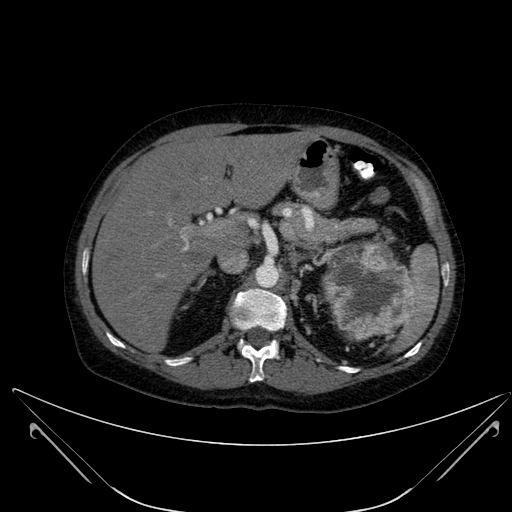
Picture 1: Axial slice of a contrast-enhanced CT, soft-tissue window (W 450, L 110), mean of 3 thin slices. 426 mm wide.
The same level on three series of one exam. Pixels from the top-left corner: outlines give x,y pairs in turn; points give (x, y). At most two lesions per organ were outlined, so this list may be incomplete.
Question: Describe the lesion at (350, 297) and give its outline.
Answer: Mass in the left kidney, 8.6 × 8.0 cm, about 75 HU; outline (356,241,370,241,390,248,405,265,413,289,414,309,408,321,390,333,350,341,340,334,325,298,322,281,340,247).
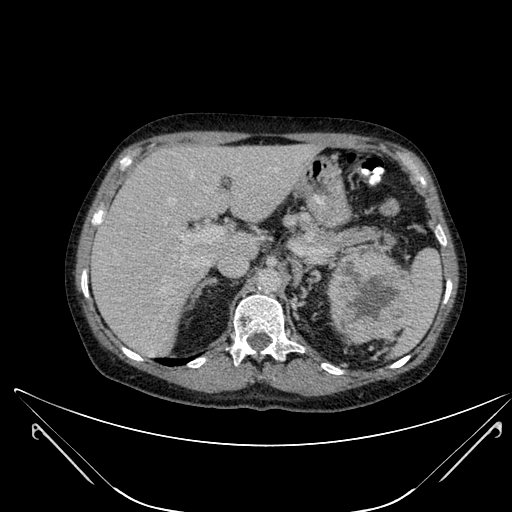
Picture 2: Axial slice of a contrast-enhanced CT (venous phase), soft-tissue window (W 350, L 50). 425 mm wide.
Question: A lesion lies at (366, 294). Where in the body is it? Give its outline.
Answer: Mass in the left kidney, 7.8 × 7.2 cm, mean 70 HU; outline (367,250,390,257,407,273,412,288,413,306,408,320,397,332,358,343,346,339,335,324,328,288,335,268,344,254).
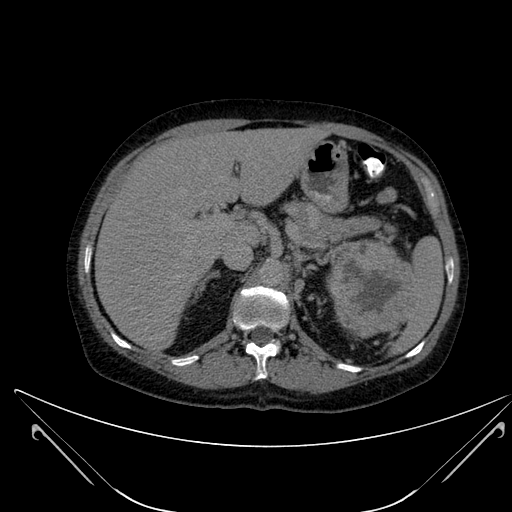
Picture 3: Axial slice of a delayed-phase CT, soft-tissue window (W 400, L 90), mean of 3 thin slices. 423 mm wide.
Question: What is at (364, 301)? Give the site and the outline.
Answer: Mass in the left kidney, 8.2 × 7.5 cm, mean 60 HU; outline (376,241,395,249,400,258,410,265,416,285,418,303,414,315,395,328,367,337,357,337,347,332,341,323,328,290,327,280,333,261,341,248,357,242).
Mean attenuation of the mass in the left kidney: 75 HU on picture 1, 70 HU on picture 2 (venous phase) and 60 HU on picture 3 (delayed phase).
Tissue diagnosis of the mass in the left kidney: clear cell renal cell carcinoma.